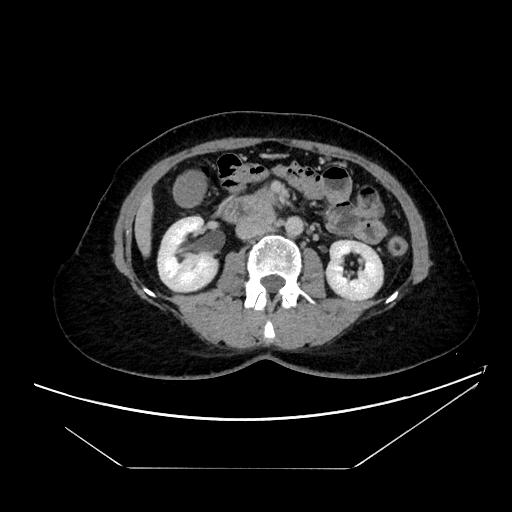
Picture 1: Axial slice of a contrast-enhanced CT (venous phase), soft-tissue window (W 350, L 50).
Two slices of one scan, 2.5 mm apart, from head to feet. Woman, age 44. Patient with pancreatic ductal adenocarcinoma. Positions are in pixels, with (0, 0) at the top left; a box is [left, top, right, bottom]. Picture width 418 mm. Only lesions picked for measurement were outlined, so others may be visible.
FINDINGS: The picture shows the outer part of the tumor in the head of the pancreas, 16 mm in long axis; box [257, 189, 275, 203].
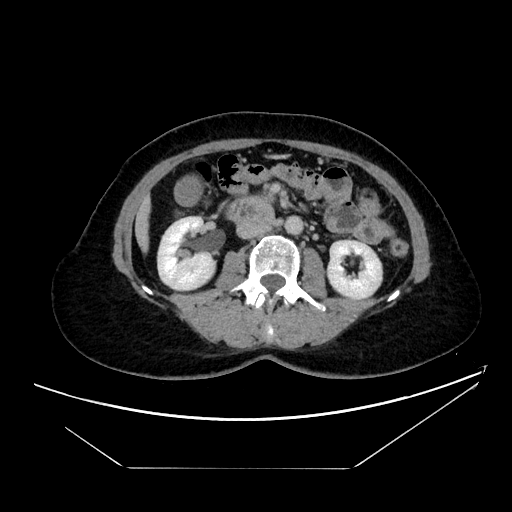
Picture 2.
FINDINGS: The picture shows the outer part of the tumor in the head of the pancreas, 9 × 8 mm; box [263, 193, 272, 202].